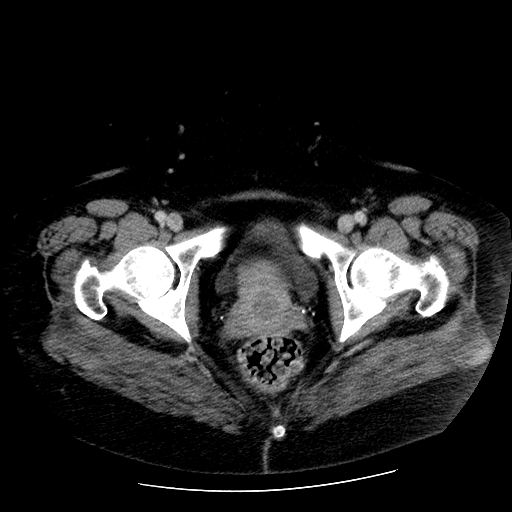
Picture 1: Contrast-enhanced CT, axial slice, soft-tissue window (W 300, L 70).
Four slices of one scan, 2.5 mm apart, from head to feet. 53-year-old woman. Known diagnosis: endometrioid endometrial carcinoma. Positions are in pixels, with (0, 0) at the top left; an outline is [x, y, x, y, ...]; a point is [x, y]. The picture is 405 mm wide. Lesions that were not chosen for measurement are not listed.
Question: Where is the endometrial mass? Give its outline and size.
Answer: Outline [263, 289, 269, 289, 275, 292, 279, 296, 281, 303, 277, 317, 267, 322, 256, 320, 252, 317, 250, 312, 250, 304, 257, 291], 2.7 cm in long axis, about 65 HU.
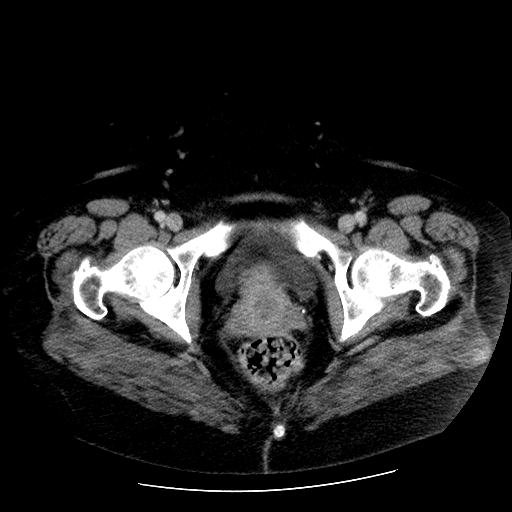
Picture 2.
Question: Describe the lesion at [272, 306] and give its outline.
Answer: Endometrial mass, 2.7 cm in long axis, about 70 HU; outline [260, 291, 273, 292, 277, 296, 279, 301, 279, 313, 269, 323, 261, 323, 256, 321, 251, 313, 252, 298].
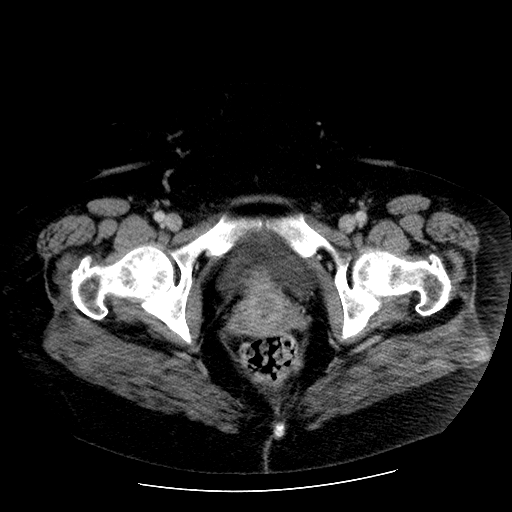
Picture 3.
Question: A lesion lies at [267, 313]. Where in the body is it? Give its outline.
Answer: Outer part of the endometrial mass, 2.4 × 2.1 cm; outline [264, 294, 269, 294, 275, 297, 280, 304, 274, 319, 266, 323, 257, 320, 253, 311, 253, 306, 255, 300, 259, 295].
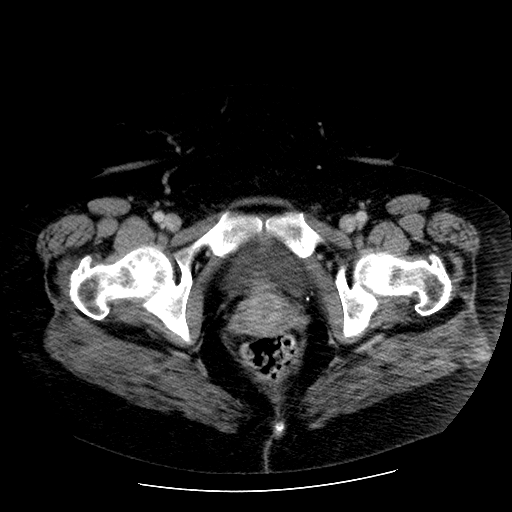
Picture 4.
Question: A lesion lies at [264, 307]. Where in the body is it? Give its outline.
Answer: Outer part of the endometrial mass, 2.3 × 1.8 cm; outline [266, 295, 270, 295, 276, 298, 278, 303, 278, 310, 270, 321, 262, 322, 259, 321, 256, 316, 256, 306, 260, 298].